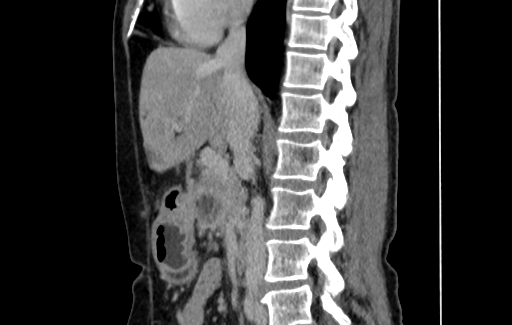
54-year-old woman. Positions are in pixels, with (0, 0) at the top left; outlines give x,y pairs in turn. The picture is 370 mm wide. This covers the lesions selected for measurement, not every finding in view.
Measured lesion:
- Pancreatic head mass: 2.5 cm in long axis; outline (211,192,213,194,220,195,221,197,223,198,221,202,221,209,212,219,202,220,194,216,192,211,194,209,192,202,197,195)
The pancreatic head mass proved to be ductal adenocarcinoma of the pancreas.
Sagittal reformat of a contrast-enhanced CT, soft-tissue window.